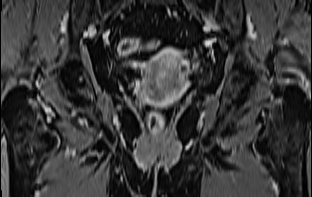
Post-contrast fat-suppressed T1-weighted MRI, coronal reformat.
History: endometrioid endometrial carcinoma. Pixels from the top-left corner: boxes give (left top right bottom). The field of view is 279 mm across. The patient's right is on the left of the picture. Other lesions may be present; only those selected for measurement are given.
- Uterus with the tumor inside it: 4.7 × 3.1 cm; box (148 47 184 93)